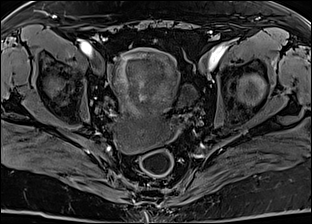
Picture 1: Post-contrast fat-suppressed T1-weighted MRI, axial slice.
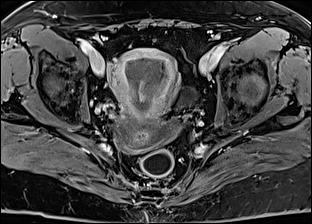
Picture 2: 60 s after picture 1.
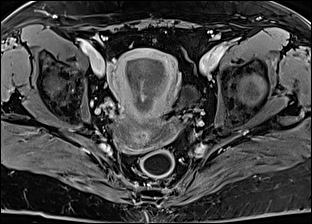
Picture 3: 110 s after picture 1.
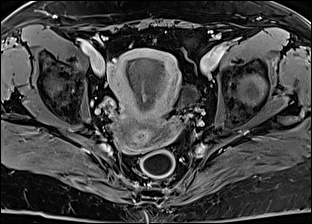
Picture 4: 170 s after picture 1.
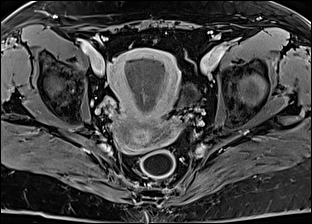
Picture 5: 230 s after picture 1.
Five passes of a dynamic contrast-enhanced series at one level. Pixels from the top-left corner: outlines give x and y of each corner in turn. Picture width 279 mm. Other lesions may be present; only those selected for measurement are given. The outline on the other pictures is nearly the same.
The picture shows the uterus with the tumor inside it, 69 mm in long axis; <outline>151 48 172 54 180 76 171 105 151 124 138 123 129 116 109 80 110 65 118 55 133 49</outline>.
Compared with picture 1, the uterus with the tumor inside it has a signal of 1.5× on picture 2, 1.5× on picture 3, 1.4× on picture 4 and 1.4× on picture 5.
Pathology of the tumor in the uterus: endometrioid endometrial carcinoma.